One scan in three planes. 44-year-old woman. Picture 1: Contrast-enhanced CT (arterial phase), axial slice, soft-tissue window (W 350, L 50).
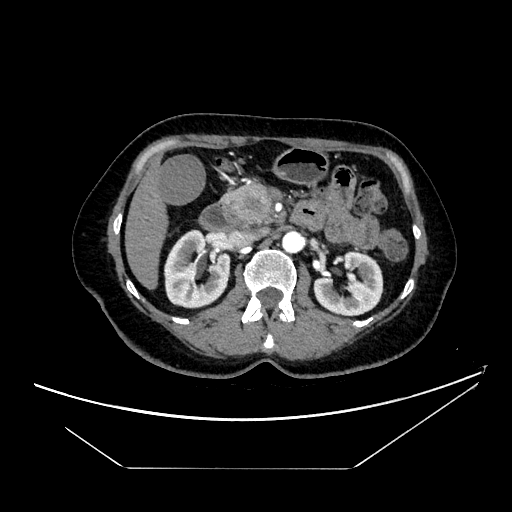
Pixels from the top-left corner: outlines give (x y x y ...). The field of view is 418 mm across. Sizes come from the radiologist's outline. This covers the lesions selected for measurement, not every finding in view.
FINDINGS: A pancreatic head mass is seen (4.1 cm in long axis, averaging 90 HU); outline (262 184 268 189 271 198 270 212 262 220 248 222 223 203 223 196 245 185).
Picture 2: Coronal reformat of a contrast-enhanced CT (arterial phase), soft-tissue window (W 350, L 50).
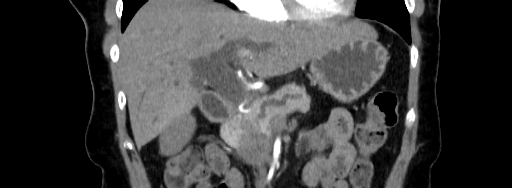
FINDINGS: Pancreatic head mass: 5.4 × 4.2 cm, about 70 HU; outline (250 107 270 107 274 112 282 113 271 118 270 135 264 141 263 147 267 156 260 161 246 161 245 156 230 147 221 137 223 124 234 116 250 111).
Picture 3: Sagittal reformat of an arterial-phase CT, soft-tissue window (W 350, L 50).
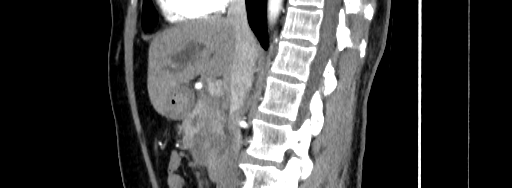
FINDINGS: Pancreatic head mass: 4.8 × 3.1 cm, mean 65 HU; outline (194 107 215 107 215 110 224 112 223 129 219 135 207 141 209 150 206 153 205 161 194 161 191 151 183 143 186 135 184 121 192 112).
Over the whole scan the pancreatic head mass measures 4.1 × 3.3 × 4.5 cm (long axis, short axis, height), about 26 mL.
IMPRESSION: Tissue diagnosis of the pancreatic head mass: ductal adenocarcinoma of the pancreas.